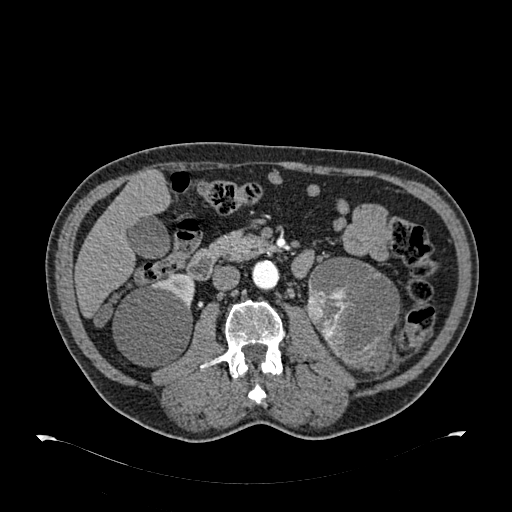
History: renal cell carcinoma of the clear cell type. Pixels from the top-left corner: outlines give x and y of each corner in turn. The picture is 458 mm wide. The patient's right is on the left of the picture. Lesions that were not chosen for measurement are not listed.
FINDINGS: A mass in the left kidney is seen (10.6 × 8.0 cm); <outline>332 258 359 260 388 278 396 288 399 302 397 317 387 334 385 356 373 368 362 369 345 363 328 345 308 314 310 276 324 261</outline>.
Axial slice of an arterial-phase CT, soft-tissue window (W 400, L 40).